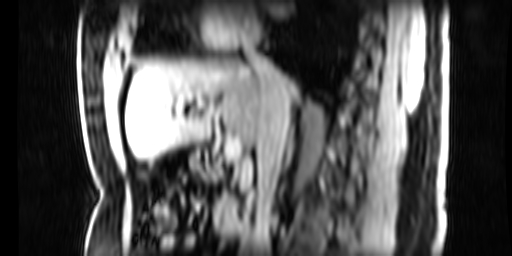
Post-contrast fat-suppressed T1-weighted MRI, sagittal reformat.
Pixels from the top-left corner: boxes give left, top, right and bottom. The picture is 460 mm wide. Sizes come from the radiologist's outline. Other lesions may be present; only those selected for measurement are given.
[{"finding": "retroperitoneal lymph node", "details": "1.2 cm in short axis", "box": "<box>239 153 253 194</box>"}]